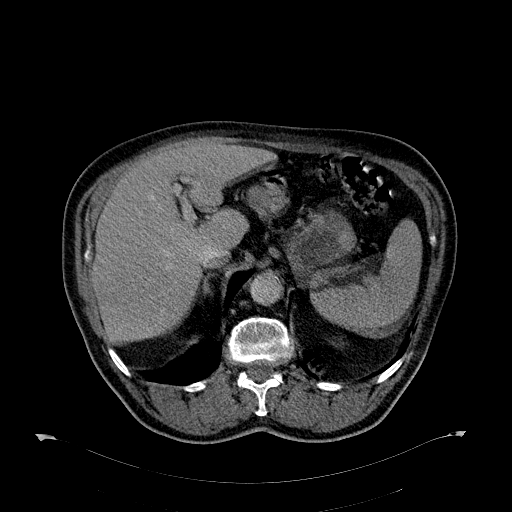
Venous-phase CT, axial slice, soft-tissue window (W 400, L 90), mean of 3 thin slices.
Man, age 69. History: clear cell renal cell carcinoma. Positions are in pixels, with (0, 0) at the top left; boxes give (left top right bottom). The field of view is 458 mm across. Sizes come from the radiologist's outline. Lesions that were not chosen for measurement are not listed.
[{"finding": "retroperitoneal lymph node", "details": "15 × 10 mm", "box": "(267 245 281 259)"}]